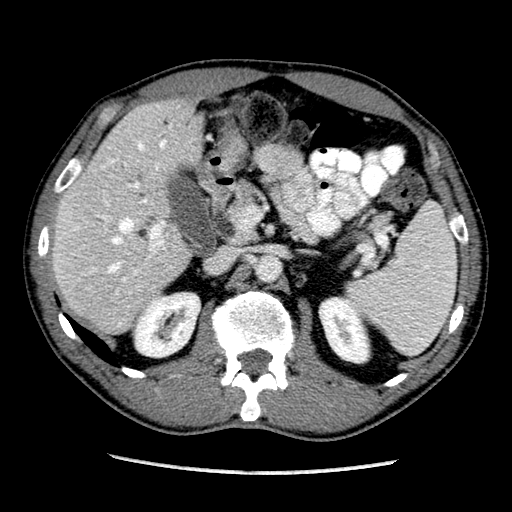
Picture 1: CT, axial slice, soft-tissue window (W 300, L 70).
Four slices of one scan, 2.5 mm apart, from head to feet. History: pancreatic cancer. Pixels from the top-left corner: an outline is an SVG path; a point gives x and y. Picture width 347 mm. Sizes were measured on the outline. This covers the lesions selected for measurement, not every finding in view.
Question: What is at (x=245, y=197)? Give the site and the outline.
Answer: Outer part of the pancreatic mass, 1.8 × 0.8 cm; outline M247 193L252 194L253 200L248 206L238 210L231 209L230 206L234 201Z.
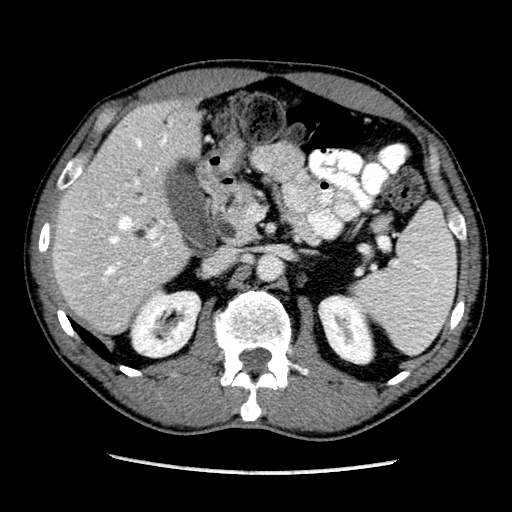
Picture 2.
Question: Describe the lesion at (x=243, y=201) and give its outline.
Answer: Pancreatic mass, 2.0 × 1.2 cm; outline M239 194H249L253 200L252 207L239 217L230 216L228 210L235 197Z.
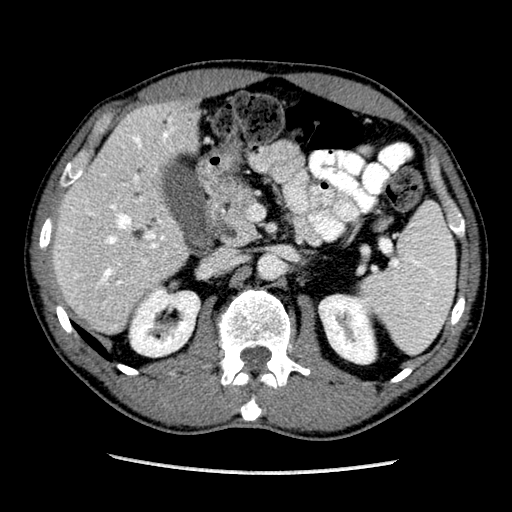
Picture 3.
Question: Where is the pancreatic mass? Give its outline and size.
Answer: Outline M245 193L254 195L255 201L247 209L244 218L235 224H227L225 217L233 200Z, 2.6 cm in long axis.
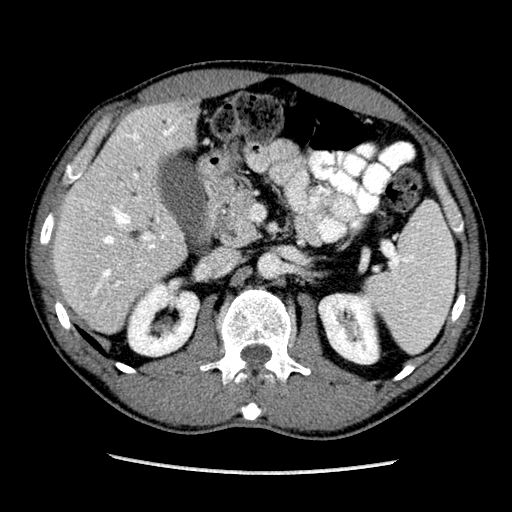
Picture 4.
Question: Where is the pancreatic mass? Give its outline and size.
Answer: Outline M243 194L250 195L254 200V204L249 209L245 219L234 228L227 227L225 224V219L229 206L238 196Z, 2.7 cm in long axis.